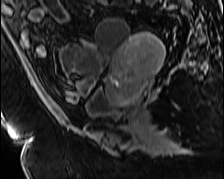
TECHNIQUE: Sagittal reformat of a post-contrast fat-suppressed T1-weighted MRI.
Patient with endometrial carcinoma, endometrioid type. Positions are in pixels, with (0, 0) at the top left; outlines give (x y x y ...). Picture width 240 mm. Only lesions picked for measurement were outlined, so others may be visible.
FINDINGS:
1. Left ovarian mass: 84 × 51 mm; outline (105 17 122 17 129 33 109 54 111 60 98 77 83 77 65 71 61 52 66 43 77 43 80 47 96 49 98 47 94 40 95 31 99 22).
2. An endometrial mass (part 1 of 2) is seen (15 × 11 mm); outline (118 88 117 90 118 92 123 96 119 98 117 98 116 96 110 96 110 95 112 94 111 92 111 90).
3. The picture shows an endometrial mass (part 2 of 2), 60 × 38 mm; outline (138 37 152 37 152 40 158 45 161 53 159 62 146 79 141 83 130 85 118 81 118 75 115 73 124 70 122 56 127 45).